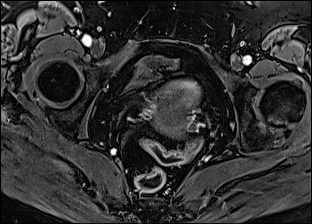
Picture 1: Oblique axial slice of a post-contrast fat-suppressed T1-weighted MRI.
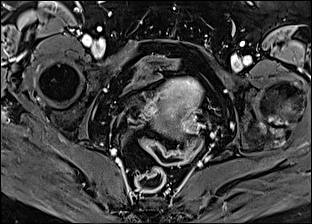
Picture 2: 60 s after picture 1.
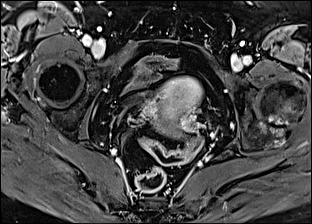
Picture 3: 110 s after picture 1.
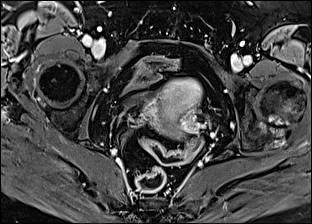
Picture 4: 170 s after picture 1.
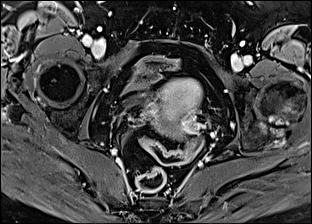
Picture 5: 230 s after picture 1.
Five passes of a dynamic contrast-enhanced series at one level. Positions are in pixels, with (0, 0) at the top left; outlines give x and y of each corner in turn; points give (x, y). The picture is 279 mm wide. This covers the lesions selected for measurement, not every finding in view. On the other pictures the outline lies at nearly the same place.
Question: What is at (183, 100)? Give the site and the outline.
Answer: Uterus; <outline>183 77 195 80 199 84 201 91 201 98 199 104 192 110 183 114 173 115 167 114 163 109 160 98 161 91 164 84 170 80</outline>.